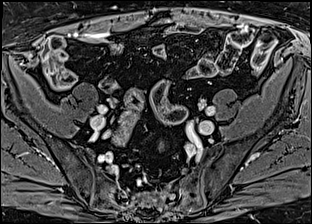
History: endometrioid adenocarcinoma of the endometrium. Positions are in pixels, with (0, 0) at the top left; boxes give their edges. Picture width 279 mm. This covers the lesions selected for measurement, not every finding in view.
The edge of the uterus is seen (15 mm in long axis); box (left=157, top=137, right=168, bottom=152).
Axial slice of a post-contrast fat-suppressed T1-weighted MRI.